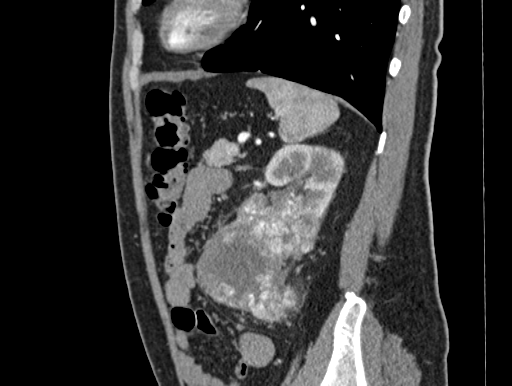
TECHNIQUE: Sagittal reformat of an arterial-phase CT, soft-tissue window (W 400, L 40).
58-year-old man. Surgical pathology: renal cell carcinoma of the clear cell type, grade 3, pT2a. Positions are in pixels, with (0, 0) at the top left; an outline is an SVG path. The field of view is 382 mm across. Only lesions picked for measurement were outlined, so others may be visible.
FINDINGS: The picture shows the outlined region in the left kidney, 10.9 × 8.4 cm, about 70 HU; outline M289 188H305L296 190L304 192L290 194L296 197L286 203L323 212L322 224L315 236L317 243L311 251L286 256L282 261L281 275L284 276L297 299L292 304L293 310L290 311V317H282L276 322H264L249 314L250 310H233L213 301L196 279L199 267L197 261L209 235L222 225L236 219L239 214L236 209L245 198L254 194L272 196Z.